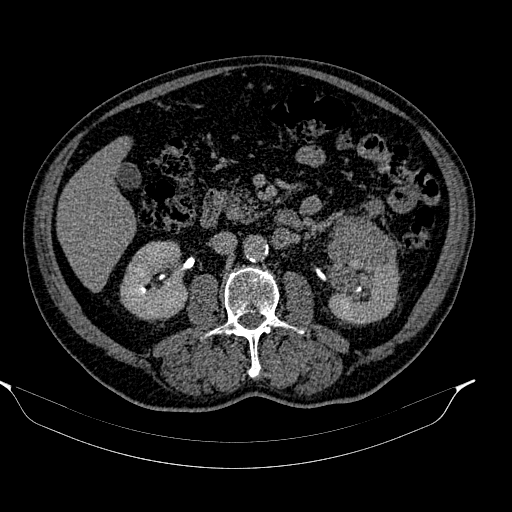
Picture 1: Contrast-enhanced CT, axial slice, soft-tissue window.
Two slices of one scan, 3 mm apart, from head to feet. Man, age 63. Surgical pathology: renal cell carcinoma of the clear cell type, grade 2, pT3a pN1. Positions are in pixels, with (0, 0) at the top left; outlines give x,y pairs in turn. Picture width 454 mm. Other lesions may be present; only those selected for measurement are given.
| Finding | Details | Position |
|---|---|---|
| Retroperitoneal lymph node | 2.1 × 1.8 cm | outline (277,227,286,228,290,235,291,242,287,248,277,248,273,246,271,241,271,234,273,229) |
| Tumor in the left kidney | 8.5 × 5.6 cm | outline (377,201,381,207,375,214,372,223,390,239,392,248,391,255,365,280,348,289,338,288,331,283,330,277,333,263,327,250,331,234,345,219,361,219,365,216,369,203) |
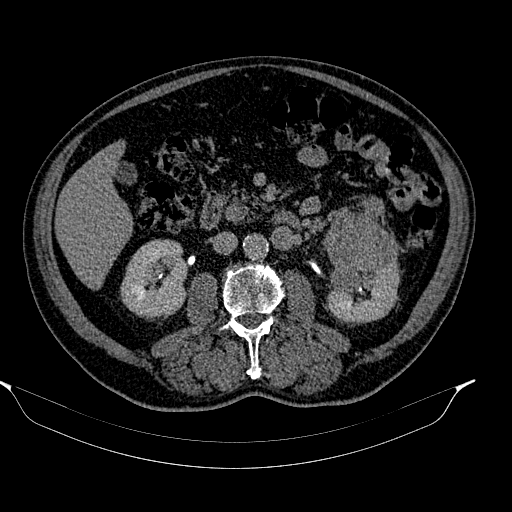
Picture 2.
| Finding | Details | Position |
|---|---|---|
| Retroperitoneal lymph node | 2.4 × 2.0 cm | outline (277,226,286,226,294,239,293,246,289,250,278,249,272,244,271,235) |
| Tumor in the left kidney | 8.7 cm in long axis | outline (367,199,377,200,381,207,377,220,393,243,394,254,360,287,351,290,337,289,331,281,336,265,326,248,327,231,341,215,362,213) |